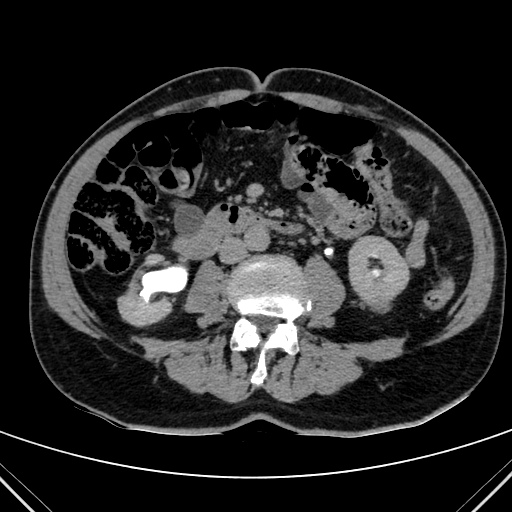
Picture 1: Axial slice of a contrast-enhanced CT (delayed phase), soft-tissue window (W 350, L 50).
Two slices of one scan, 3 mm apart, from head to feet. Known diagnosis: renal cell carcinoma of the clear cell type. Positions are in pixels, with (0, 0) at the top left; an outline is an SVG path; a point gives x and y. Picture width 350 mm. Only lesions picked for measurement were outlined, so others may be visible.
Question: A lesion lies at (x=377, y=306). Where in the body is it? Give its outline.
Answer: Edge of the mass in the left kidney, 1.5 × 1.2 cm; outline M381 297L388 298L391 301V308L387 312L377 313L371 309L372 301Z.
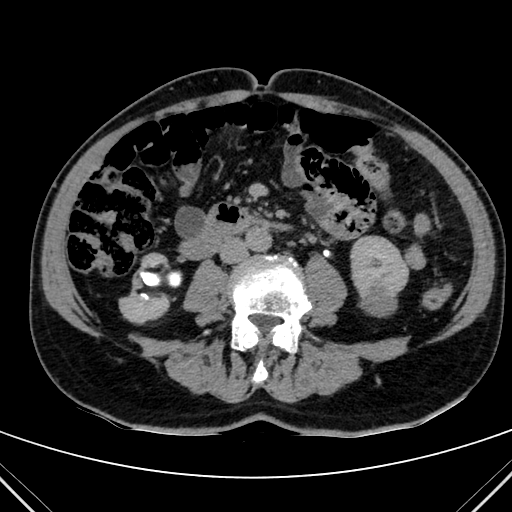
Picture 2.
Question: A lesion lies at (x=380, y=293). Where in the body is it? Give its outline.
Answer: Mass in the left kidney, 2.6 cm in long axis, about 45 HU; outline M375 288H384L393 292L396 296L397 301L396 309L392 314L386 317H377L368 315L363 312L361 307V300L364 293Z.